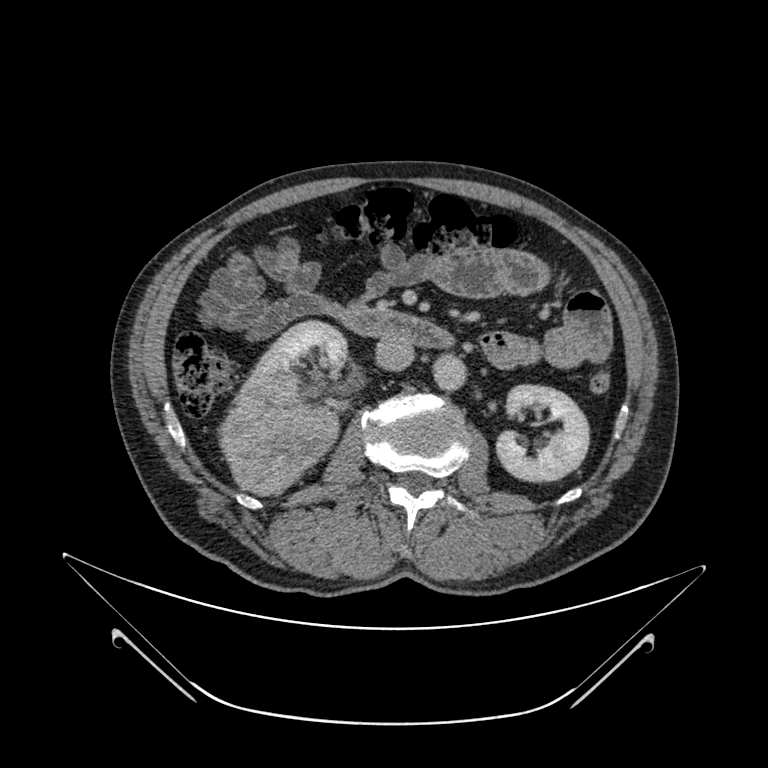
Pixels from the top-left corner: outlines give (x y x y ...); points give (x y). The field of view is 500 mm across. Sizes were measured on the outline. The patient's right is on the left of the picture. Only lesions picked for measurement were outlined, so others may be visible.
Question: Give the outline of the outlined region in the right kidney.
Answer: Outline (290 372 297 377 300 396 306 403 328 409 338 423 339 435 318 462 306 469 278 496 261 496 243 490 234 480 223 450 220 426 229 404 244 388 273 373), 8.3 × 7.3 cm.
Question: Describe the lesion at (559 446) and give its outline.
Answer: Outer part of the left renal lesion, 1.6 × 1.3 cm; outline (561 437 566 442 567 450 563 457 557 459 552 458 547 454 547 446 552 438).
Contrast-enhanced CT (venous phase), axial slice, soft-tissue window.